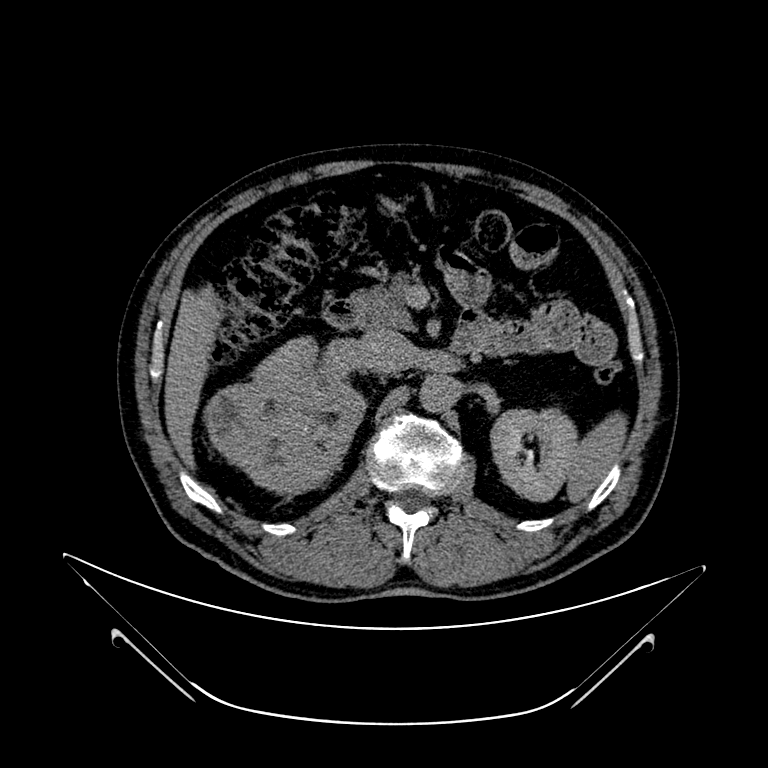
Picture 1: Delayed-phase CT, axial slice, soft-tissue window, mean of 3 thin slices.
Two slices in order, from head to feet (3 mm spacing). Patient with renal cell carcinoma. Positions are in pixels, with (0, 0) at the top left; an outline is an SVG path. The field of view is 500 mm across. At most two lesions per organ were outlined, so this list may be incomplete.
The picture shows the outlined region in the right kidney, 11.4 × 8.5 cm; outline M292 338H314V354L322 359L335 341L349 339L357 344L359 354L346 383L363 398L365 416L356 436L322 483L303 492L281 494L262 486L245 469L216 448L207 428L205 411L208 400L219 388L247 382L262 358Z.
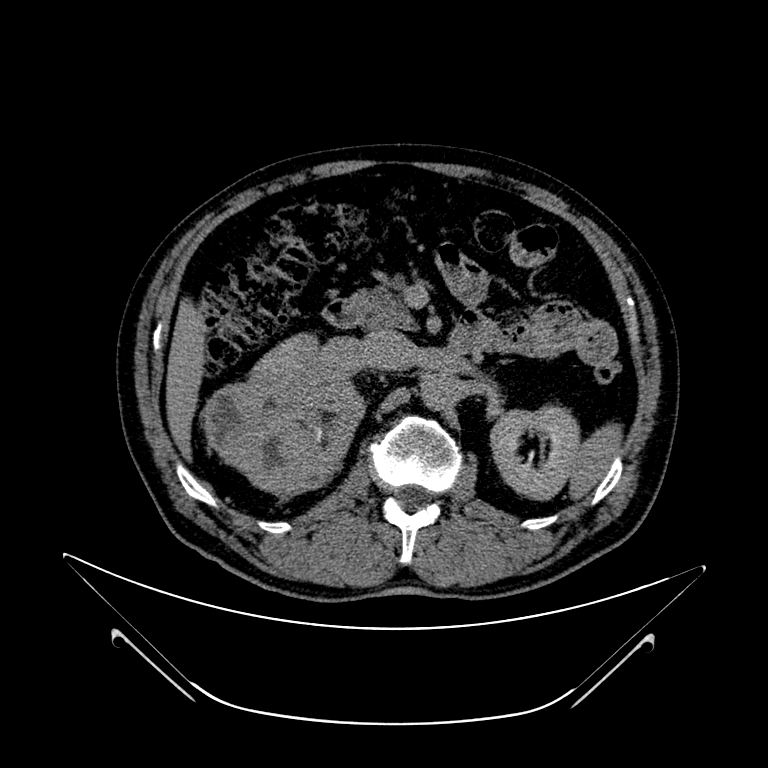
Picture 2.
The picture shows the outlined region in the right kidney, 11.7 × 8.6 cm; outline M308 336L323 346L340 337L352 338L361 344L364 353L363 363L352 379L353 387L362 399L364 407L346 450L328 477L317 486L299 494L281 497L261 489L245 473L219 455L207 435L203 422L204 408L215 391L246 379L263 355L291 337Z.